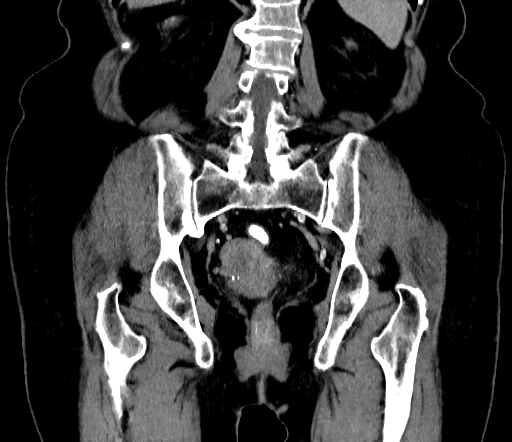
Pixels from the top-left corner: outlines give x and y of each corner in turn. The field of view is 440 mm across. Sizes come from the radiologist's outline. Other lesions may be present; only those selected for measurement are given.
The picture shows a uterine tumor, 28 × 20 mm, about 50 HU; <outline>233 248 246 248 250 250 256 257 252 263 250 264 248 270 236 270 225 265 225 262 227 259 227 256 225 253</outline>.
The uterine tumor proved to be endometrioid endometrial carcinoma.
Contrast-enhanced CT (venous phase), coronal reformat, soft-tissue window (W 300, L 70).